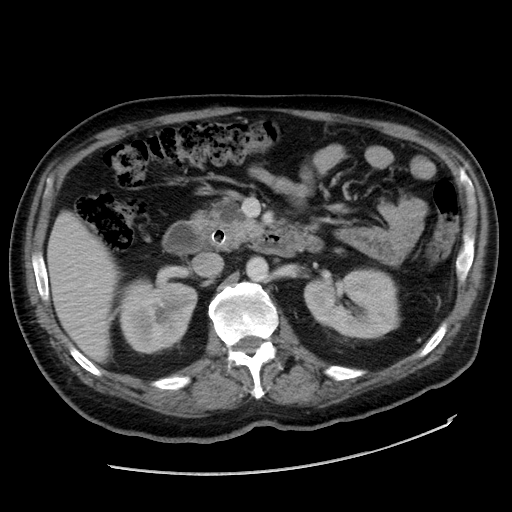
TECHNIQUE: Axial slice of a contrast-enhanced CT, soft-tissue window (W 350, L 50).
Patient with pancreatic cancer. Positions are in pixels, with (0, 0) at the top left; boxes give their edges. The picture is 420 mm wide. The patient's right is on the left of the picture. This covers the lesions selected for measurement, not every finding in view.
FINDINGS: The picture shows a pancreatic lesion, 28 × 18 mm; box (left=216, top=202, right=247, bottom=222).